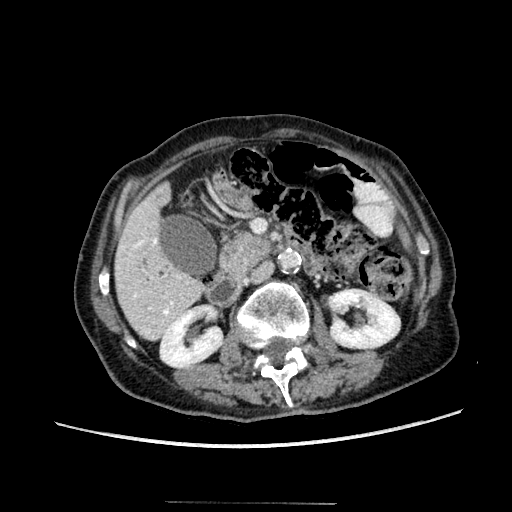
Axial slice of a venous-phase CT, soft-tissue window (W 350, L 50).
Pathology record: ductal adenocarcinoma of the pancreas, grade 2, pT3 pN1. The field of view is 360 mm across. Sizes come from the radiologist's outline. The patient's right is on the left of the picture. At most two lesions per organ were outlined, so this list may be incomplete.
A mass in the pancreas is seen (1.4 × 1.0 cm).